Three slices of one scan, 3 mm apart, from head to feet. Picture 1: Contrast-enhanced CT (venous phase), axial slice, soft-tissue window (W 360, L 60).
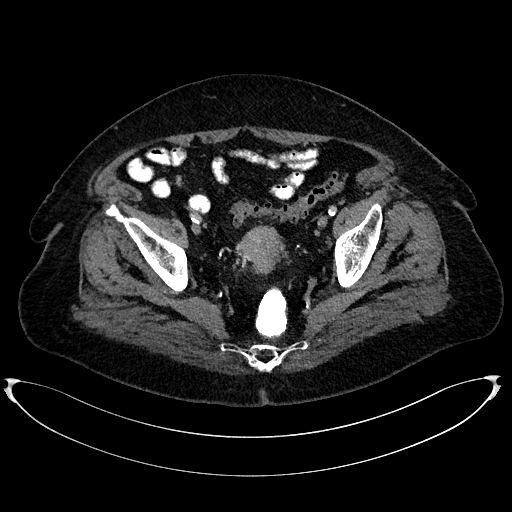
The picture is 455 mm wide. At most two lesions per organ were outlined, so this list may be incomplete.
FINDINGS: Uterus (wall and tumor together): 4.3 × 3.6 cm.
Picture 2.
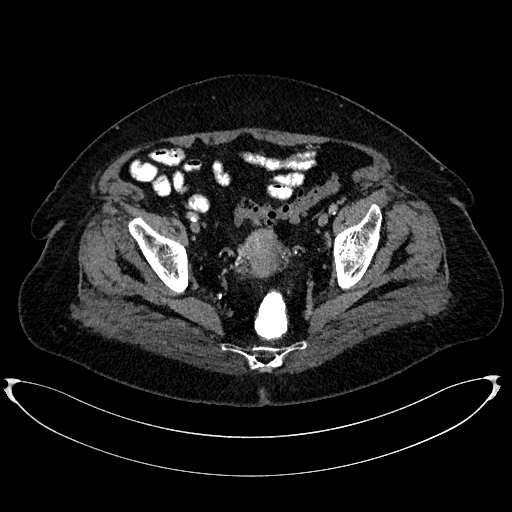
FINDINGS: The uterus (wall and tumor together) is seen (4.4 × 3.3 cm).
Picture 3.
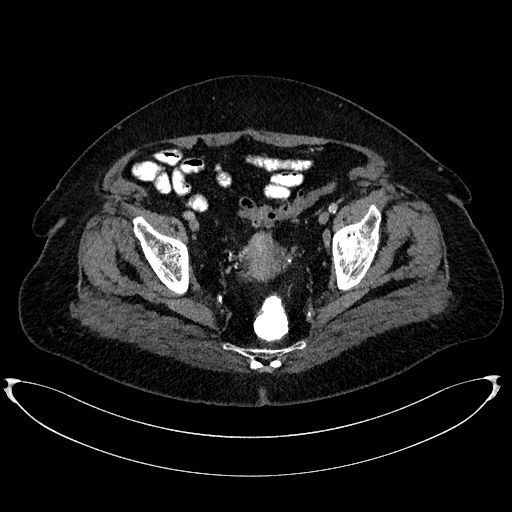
FINDINGS: Uterus (wall and tumor together): 4.3 × 2.6 cm.
IMPRESSION: Tissue diagnosis of the tumor in the uterus: endometrioid adenocarcinoma of the endometrium.